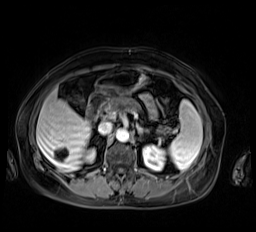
Picture 1: Axial slice of a post-contrast fat-suppressed T1-weighted MRI.
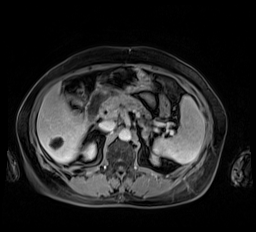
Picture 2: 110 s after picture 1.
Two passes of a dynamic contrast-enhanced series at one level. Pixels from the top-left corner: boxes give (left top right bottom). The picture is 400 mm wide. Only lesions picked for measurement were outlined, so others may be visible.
A lesion in the liver is seen (2.4 × 1.9 cm); box (49 137 63 149). The picture shows a lesion in the left adrenal gland, 1.9 cm in long axis; box (142 127 150 137).